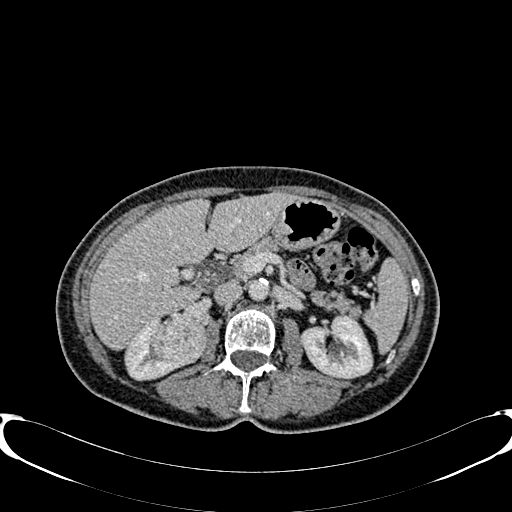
Picture 1: Venous-phase CT, axial slice, soft-tissue window (W 350, L 50).
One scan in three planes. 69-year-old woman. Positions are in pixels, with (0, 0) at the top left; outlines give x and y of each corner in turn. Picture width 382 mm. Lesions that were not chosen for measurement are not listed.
[{"finding": "right renal mass", "details": "4.1 × 3.7 cm, mean 110 HU", "outline": "<outline>173 316 191 317 198 320 204 329 206 339 204 348 197 360 190 363 163 359 154 349 153 342 157 329 163 321</outline>"}]
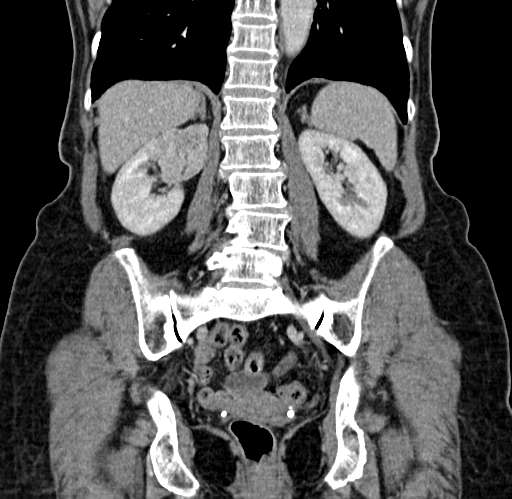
Picture 2: Coronal reformat of a contrast-enhanced CT (venous phase), soft-tissue window (W 350, L 50).
[{"finding": "right renal mass", "details": "5.0 cm in long axis, about 95 HU", "outline": "<outline>195 123 203 123 208 129 206 156 202 168 194 175 182 179 171 179 163 175 153 154 153 145 159 135</outline>"}]
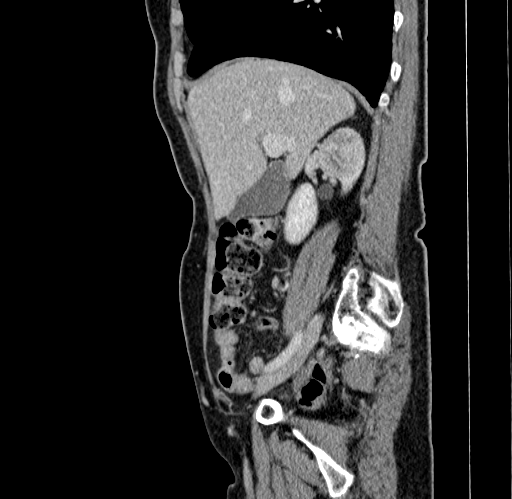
Picture 3: Contrast-enhanced CT (venous phase), sagittal reformat, soft-tissue window (W 350, L 50).
[{"finding": "right renal mass", "details": "3.9 × 3.3 cm, about 95 HU", "outline": "<outline>342 127 353 129 359 135 364 145 363 156 350 176 336 177 323 172 318 163 316 154 318 145 336 129</outline>"}]
Over the whole scan the right renal mass measures 4.1 × 3.7 × 4.2 cm (long axis, short axis, height), about 30 mL.
The right renal mass proved to be clear cell RCC.